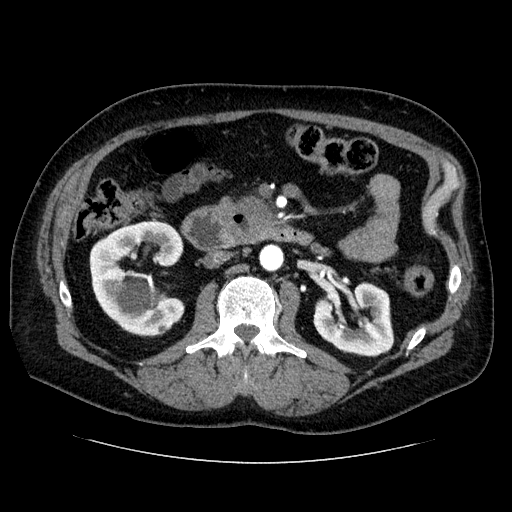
Picture 1: Arterial-phase CT, axial slice, soft-tissue window (W 350, L 50).
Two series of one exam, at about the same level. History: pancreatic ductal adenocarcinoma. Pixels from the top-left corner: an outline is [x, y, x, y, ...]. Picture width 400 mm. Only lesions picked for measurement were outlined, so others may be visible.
FINDINGS: The picture shows a tumor in the head of the pancreas, 3.9 × 2.1 cm, about 40 HU; outline [236, 199, 260, 199, 271, 208, 272, 220, 266, 225, 256, 226, 247, 222, 244, 212, 230, 215, 225, 212, 224, 207, 228, 202].
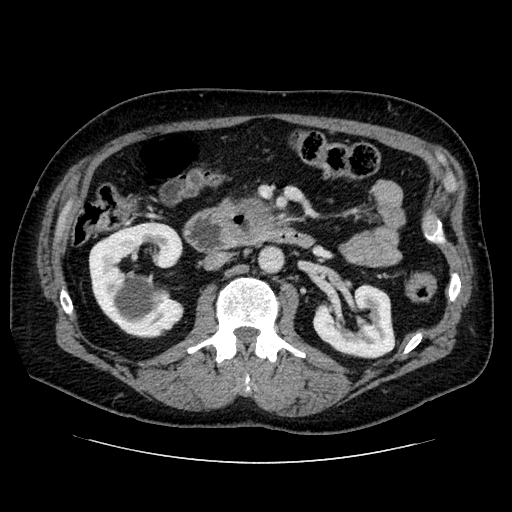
Picture 2: Axial slice of a contrast-enhanced CT (venous phase), soft-tissue window (W 350, L 50).
FINDINGS: Tumor in the head of the pancreas: 3.5 cm in long axis, mean 55 HU; outline [253, 197, 260, 198, 268, 208, 267, 218, 257, 223, 249, 222, 243, 213, 229, 217, 224, 211, 224, 207, 230, 201].
Mean attenuation of the tumor in the head of the pancreas: 40 HU on picture 1 (arterial phase) and 55 HU on picture 2 (venous phase).